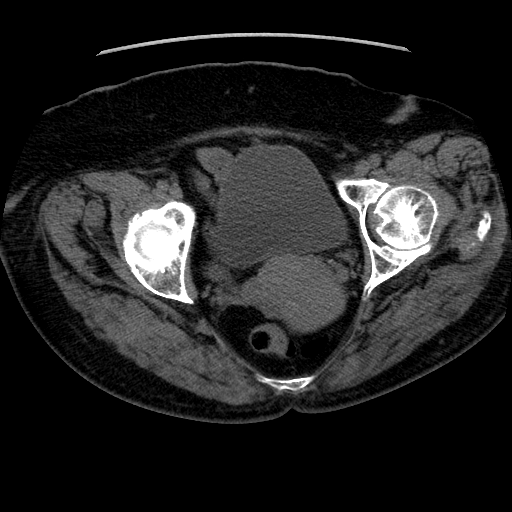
Picture 1: Axial slice of a CT, soft-tissue window (W 400, L 90).
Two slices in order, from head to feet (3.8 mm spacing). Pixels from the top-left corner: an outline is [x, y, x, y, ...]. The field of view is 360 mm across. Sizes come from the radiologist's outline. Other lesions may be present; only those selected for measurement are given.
- Uterine tumor: 43 × 32 mm, averaging 40 HU; outline [293, 277, 315, 280, 325, 285, 330, 293, 331, 311, 318, 323, 302, 324, 287, 315, 275, 303, 275, 287, 281, 281]
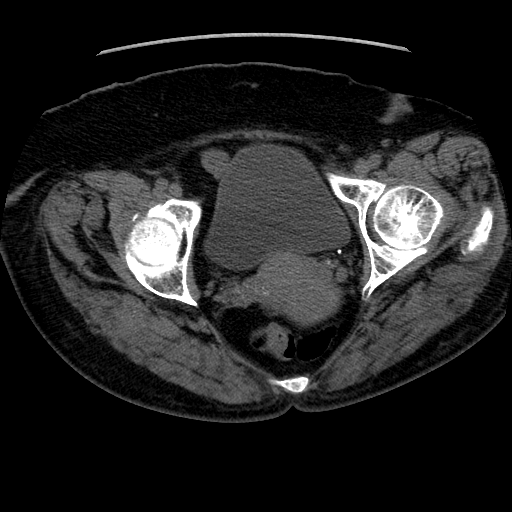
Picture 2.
- Uterine tumor: 36 × 23 mm, mean 40 HU; outline [293, 284, 316, 284, 323, 294, 323, 306, 315, 315, 300, 316, 286, 308, 276, 299, 275, 290]
Pathology of the uterine tumor: endometrioid adenocarcinoma of the endometrium.